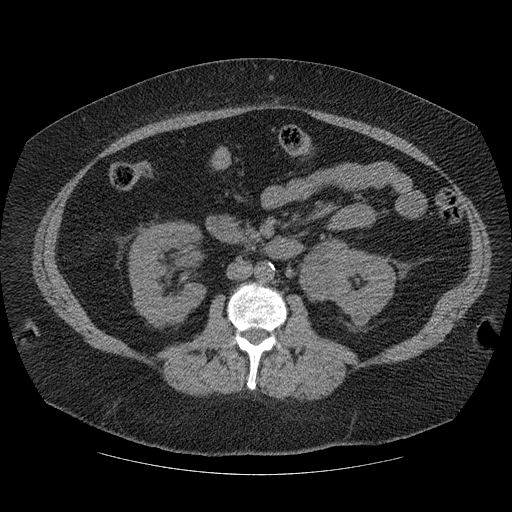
Picture 1: CT, axial slice, soft-tissue window (W 400, L 40).
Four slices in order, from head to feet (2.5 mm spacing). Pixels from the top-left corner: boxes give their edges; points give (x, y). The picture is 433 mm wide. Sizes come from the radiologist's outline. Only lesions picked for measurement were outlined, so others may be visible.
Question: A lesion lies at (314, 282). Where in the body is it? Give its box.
Answer: Mass in the left kidney, 5.5 × 3.8 cm, mean 30 HU; box (left=300, top=240, right=349, bottom=300).
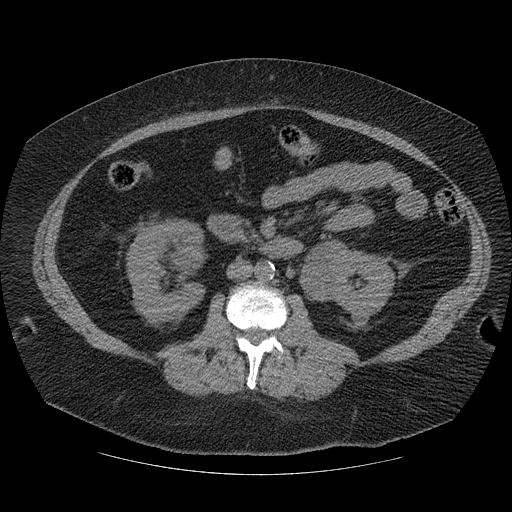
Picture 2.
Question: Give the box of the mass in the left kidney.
Answer: Box (left=300, top=240, right=349, bottom=300), 5.4 cm in long axis, averaging 25 HU.
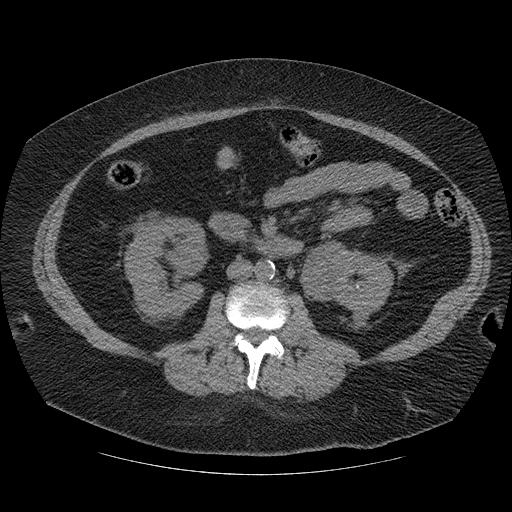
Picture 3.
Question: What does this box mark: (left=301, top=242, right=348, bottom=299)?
Answer: Mass in the left kidney, 5.2 cm in long axis, about 25 HU.
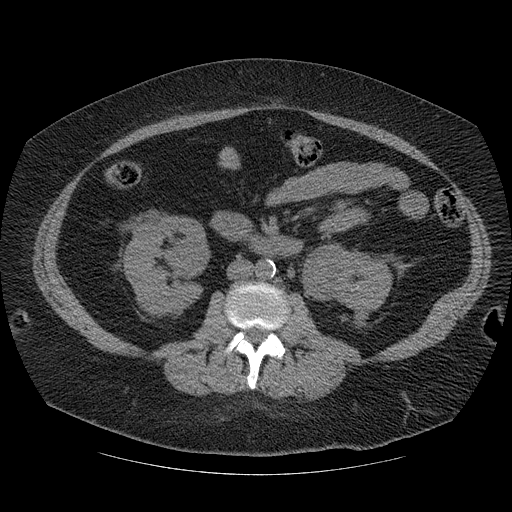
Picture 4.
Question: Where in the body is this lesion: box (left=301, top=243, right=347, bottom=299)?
Answer: Mass in the left kidney, 5.0 × 3.8 cm, mean 25 HU.
Tissue diagnosis of the mass in the left kidney: clear cell RCC.